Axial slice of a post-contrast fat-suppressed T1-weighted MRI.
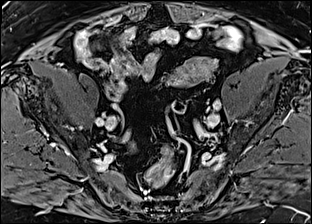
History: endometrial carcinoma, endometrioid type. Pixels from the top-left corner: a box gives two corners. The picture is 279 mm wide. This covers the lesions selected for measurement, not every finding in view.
- Outer part of the uterus: 14 × 11 mm; box x1=127 y1=140 x2=138 y2=154